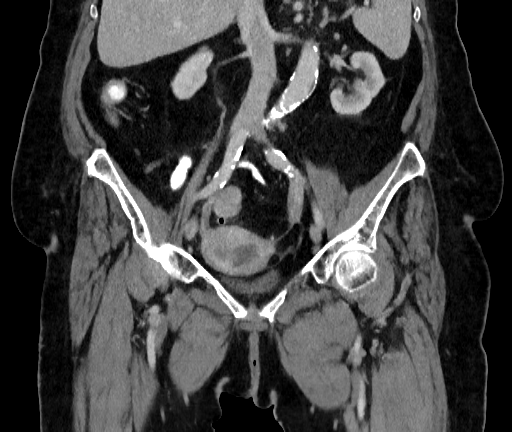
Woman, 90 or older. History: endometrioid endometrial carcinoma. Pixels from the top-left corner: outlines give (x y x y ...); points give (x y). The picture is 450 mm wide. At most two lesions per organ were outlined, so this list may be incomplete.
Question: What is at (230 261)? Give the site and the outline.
Answer: Uterus (wall and tumor together), 6.7 × 4.5 cm; outline (219 225 239 225 256 234 260 241 273 246 274 251 266 266 249 276 233 276 213 269 206 262 199 248 200 234).
Coronal reformat of a contrast-enhanced CT (venous phase), soft-tissue window.